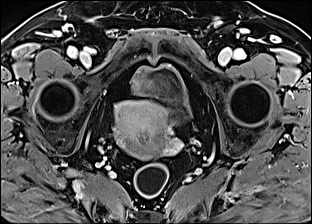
Picture 1: Oblique axial slice of a post-contrast fat-suppressed T1-weighted MRI.
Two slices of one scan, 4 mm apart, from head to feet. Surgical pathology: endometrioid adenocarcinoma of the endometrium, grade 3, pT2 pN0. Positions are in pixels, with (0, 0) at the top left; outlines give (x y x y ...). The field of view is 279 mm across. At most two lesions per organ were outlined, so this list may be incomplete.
FINDINGS: An endometrial mass is seen (36 × 28 mm); outline (145 111 149 111 153 114 154 116 154 122 151 130 151 139 148 144 146 145 140 145 131 137 122 121 122 115 126 112 130 112 133 114 139 114).
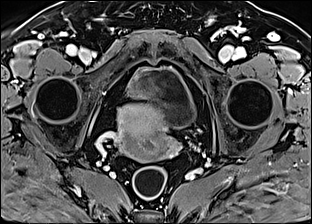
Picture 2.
FINDINGS: An endometrial mass is seen (24 × 22 mm); outline (141 117 146 117 149 119 150 132 146 140 138 141 129 134 126 128 126 123 128 121).